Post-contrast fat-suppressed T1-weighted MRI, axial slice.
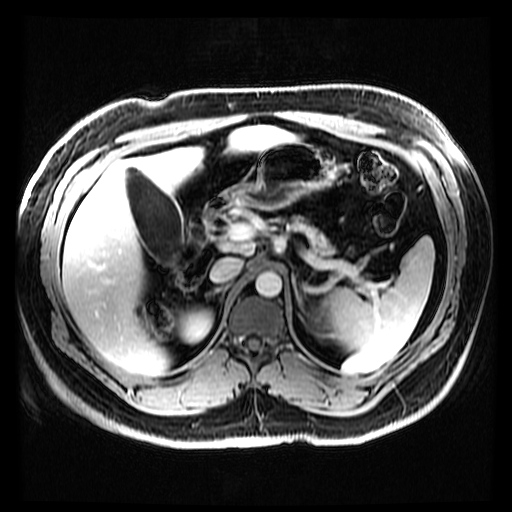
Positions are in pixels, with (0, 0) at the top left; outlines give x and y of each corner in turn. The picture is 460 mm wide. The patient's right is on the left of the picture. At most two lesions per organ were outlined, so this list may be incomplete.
FINDINGS: Retroperitoneal lymph node: 38 × 14 mm; <outline>244 241 253 242 256 245 255 252 249 256 221 252 215 247 215 243 221 242</outline>.